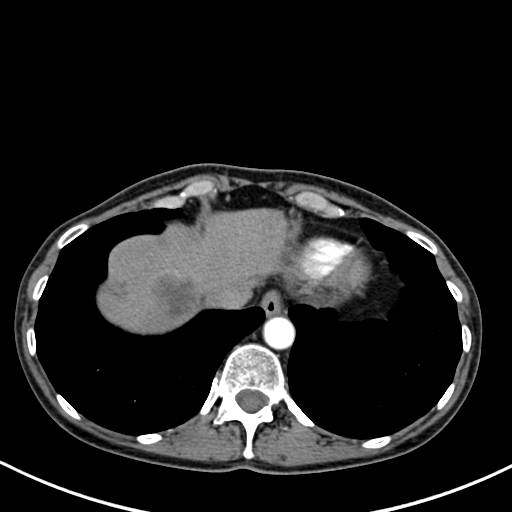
Picture 1: Contrast-enhanced CT, axial slice, soft-tissue window (W 350, L 50).
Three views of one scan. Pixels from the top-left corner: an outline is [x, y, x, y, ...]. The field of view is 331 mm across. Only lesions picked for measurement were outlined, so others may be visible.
- Mass in the liver (no. 1): 37 mm in long axis, averaging 40 HU; outline [182, 268, 199, 281, 202, 296, 194, 311, 179, 318, 167, 318, 151, 307, 147, 296, 148, 282, 155, 272, 162, 269]
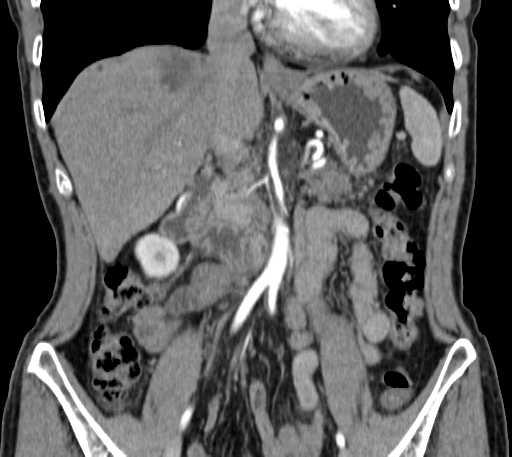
Picture 2: Contrast-enhanced CT, coronal reformat, soft-tissue window (W 350, L 50).
- Mass in the liver (no. 1): 43 × 29 mm, about 35 HU; outline [165, 46, 179, 46, 202, 60, 211, 77, 200, 92, 176, 94, 158, 82, 147, 60]
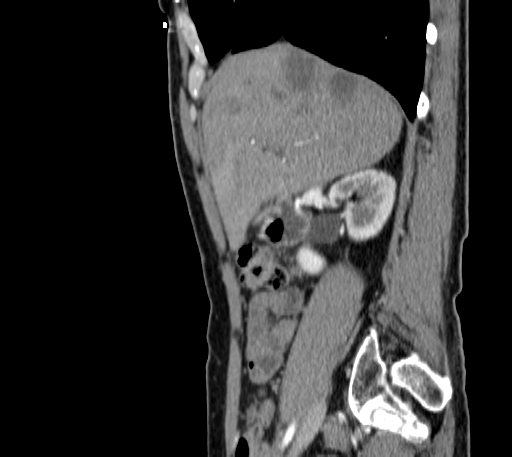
Picture 3: Contrast-enhanced CT, sagittal reformat, soft-tissue window (W 350, L 50).
- Mass in the liver (no. 1): 37 × 29 mm, mean 35 HU; outline [282, 46, 296, 46, 318, 60, 323, 75, 310, 94, 294, 94, 278, 84, 274, 67, 268, 61]
- Mass in the liver (no. 2): 28 × 26 mm, about 25 HU; outline [332, 70, 343, 70, 345, 72, 351, 72, 360, 77, 364, 84, 360, 94, 355, 100, 355, 105, 351, 108, 335, 108, 327, 101, 328, 98, 325, 96, 322, 87, 325, 85, 326, 77]
Over the whole scan the mass in the liver (no. 1) measures 38 × 34 mm across and 32 mm from top to bottom, about 20 mL.